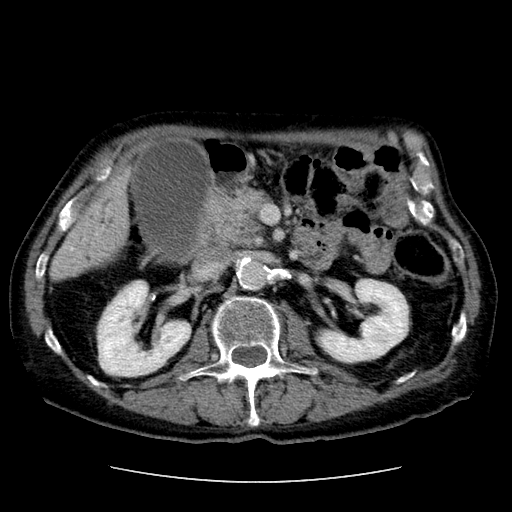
Picture 1: Contrast-enhanced CT (venous phase), axial slice, soft-tissue window (W 300, L 70).
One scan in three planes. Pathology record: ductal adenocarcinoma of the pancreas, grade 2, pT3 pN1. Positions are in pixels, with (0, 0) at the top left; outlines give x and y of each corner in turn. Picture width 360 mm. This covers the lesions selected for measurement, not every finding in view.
Selected for measurement:
- Mass in the head of the pancreas: 37 mm in long axis; <outline>240 196 247 199 252 206 256 217 256 228 252 238 247 242 228 244 218 239 211 226 211 211 215 201 223 197</outline>
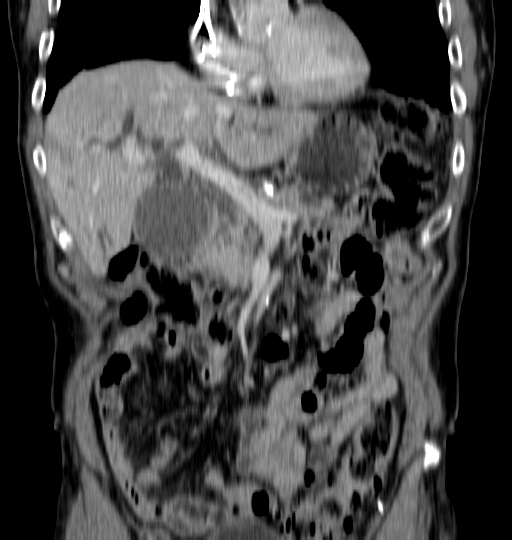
Picture 2: Venous-phase CT, coronal reformat, soft-tissue window.
- Mass in the head of the pancreas: 42 mm in long axis; <outline>247 227 256 232 254 265 249 279 235 280 218 272 212 265 208 252 218 228</outline>
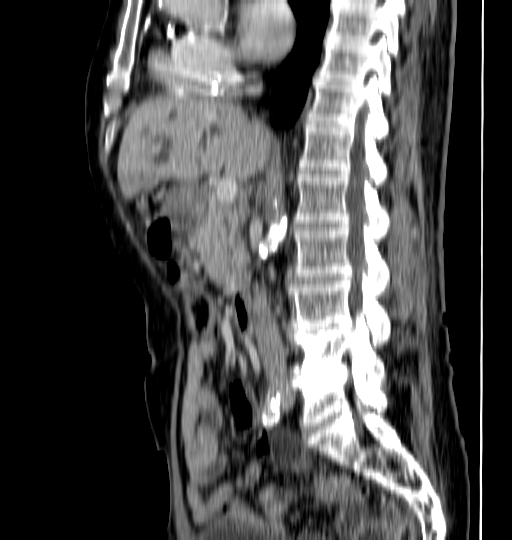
Picture 3: Sagittal reformat of a venous-phase CT, soft-tissue window (W 300, L 70).
- Mass in the head of the pancreas: 45 mm in long axis; <outline>200 227 241 228 239 233 243 239 247 257 244 263 245 269 238 270 225 280 213 279 205 272 202 265 200 252 196 246 196 228</outline>
Over the whole scan the mass in the head of the pancreas measures 37 × 33 mm across and 38 mm from top to bottom, about 26 mL.